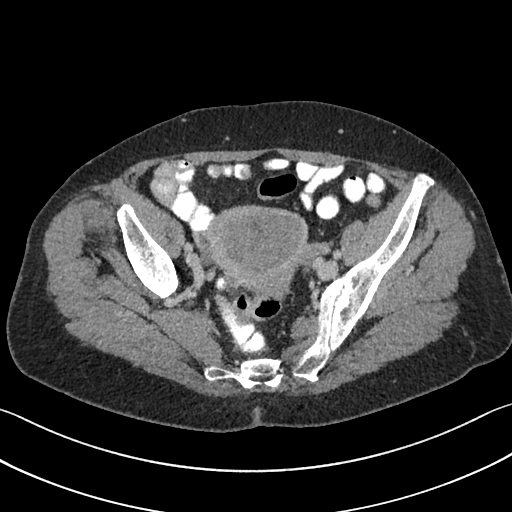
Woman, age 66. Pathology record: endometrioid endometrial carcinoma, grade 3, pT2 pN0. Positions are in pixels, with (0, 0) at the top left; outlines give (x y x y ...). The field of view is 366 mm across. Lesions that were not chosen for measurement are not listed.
Tumor-bearing uterus: 72 mm in long axis; outline (256 205 286 210 304 219 306 226 305 242 295 271 285 290 273 294 231 279 217 266 210 250 210 235 213 223 221 213 240 206).
Axial slice of a contrast-enhanced CT (venous phase), soft-tissue window.